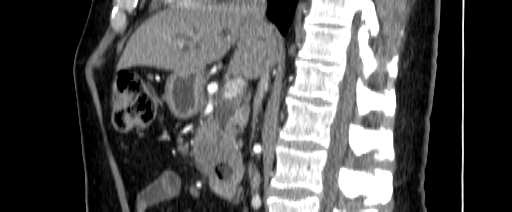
Contrast-enhanced CT (arterial phase), sagittal reformat, soft-tissue window (W 350, L 50).
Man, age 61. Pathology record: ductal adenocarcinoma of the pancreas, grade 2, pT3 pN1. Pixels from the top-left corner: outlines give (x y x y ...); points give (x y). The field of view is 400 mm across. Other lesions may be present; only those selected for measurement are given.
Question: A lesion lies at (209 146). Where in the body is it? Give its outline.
Answer: Tumor in the head of the pancreas, 35 mm in long axis, about 40 HU; outline (199 135 224 135 226 136 226 142 235 151 228 160 216 161 211 167 214 172 213 173 202 173 198 170 199 164 193 152 196 148 194 141).